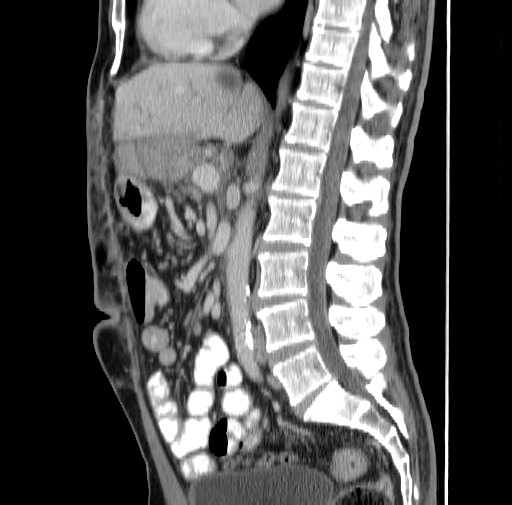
TECHNIQUE: Sagittal reformat of a contrast-enhanced CT, soft-tissue window (W 360, L 60).
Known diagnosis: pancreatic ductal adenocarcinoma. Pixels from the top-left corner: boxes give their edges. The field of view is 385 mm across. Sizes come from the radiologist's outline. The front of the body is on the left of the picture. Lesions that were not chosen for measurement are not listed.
FINDINGS: The picture shows a hepatic lesion, 20 mm in long axis; box (left=214, top=67, right=239, bottom=92).